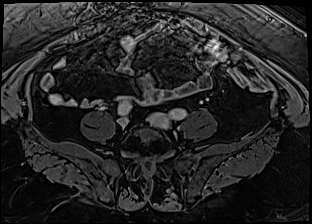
Axial slice of a post-contrast fat-suppressed T1-weighted MRI.
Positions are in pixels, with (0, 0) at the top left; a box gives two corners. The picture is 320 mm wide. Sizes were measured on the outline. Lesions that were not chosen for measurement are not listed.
- Edge of the uterus: 21 × 20 mm; box x1=136 y1=72 x2=155 y2=91